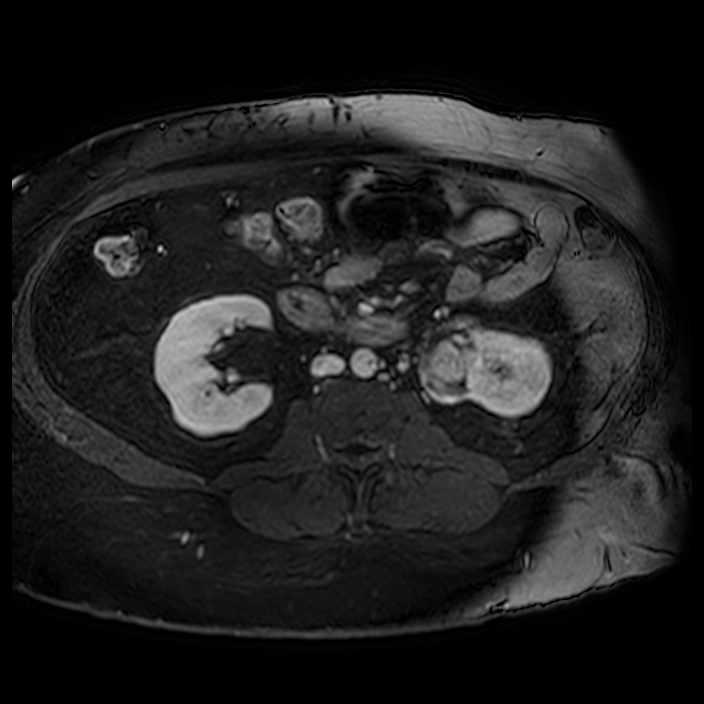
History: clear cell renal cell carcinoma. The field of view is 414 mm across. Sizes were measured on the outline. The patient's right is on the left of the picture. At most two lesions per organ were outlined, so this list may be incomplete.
- Mass in the left kidney: 5.3 cm in long axis
Post-contrast fat-suppressed T1-weighted MRI, axial slice.